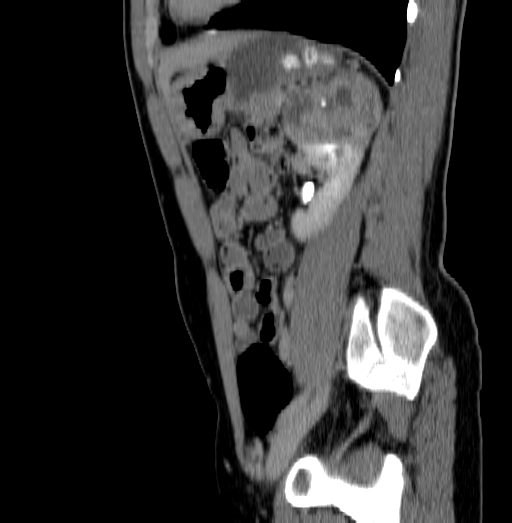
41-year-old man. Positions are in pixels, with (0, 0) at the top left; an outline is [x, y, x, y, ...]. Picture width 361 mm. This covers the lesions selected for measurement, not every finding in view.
FINDINGS: A mass in the left kidney is seen (74 mm in long axis); outline [346, 68, 358, 69, 376, 85, 383, 109, 366, 147, 361, 151, 337, 148, 330, 144, 305, 148, 287, 139, 281, 126, 281, 116, 286, 99, 294, 90, 313, 81, 327, 80].
Delayed-phase CT, sagittal reformat, soft-tissue window.